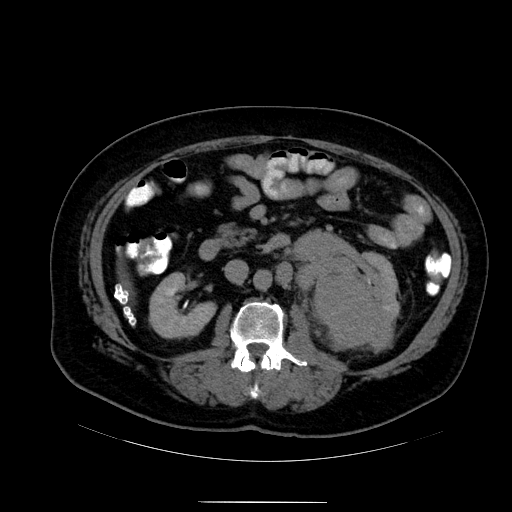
Axial slice of a contrast-enhanced CT (delayed phase), soft-tissue window (W 400, L 90).
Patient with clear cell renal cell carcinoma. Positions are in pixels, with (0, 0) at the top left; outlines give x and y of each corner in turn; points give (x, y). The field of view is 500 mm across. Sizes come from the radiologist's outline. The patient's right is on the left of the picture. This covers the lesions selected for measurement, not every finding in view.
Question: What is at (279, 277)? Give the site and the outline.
Answer: Para-aortic lymph node, 1.8 cm in short axis; <outline>285 261 291 265 292 276 286 283 277 284 275 280 275 270 280 262</outline>.
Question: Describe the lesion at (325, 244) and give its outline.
Answer: Venous tumor thrombus, 6.2 × 3.7 cm; <outline>318 228 332 233 336 241 335 248 327 257 314 283 308 288 302 288 297 284 296 271 305 260 294 256 292 250 293 242 310 229</outline>.
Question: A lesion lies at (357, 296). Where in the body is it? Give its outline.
Answer: Tumor in the left kidney, 10.6 × 7.8 cm; <outline>335 255 348 257 362 275 379 277 394 289 399 309 395 320 394 341 390 348 375 352 368 345 337 351 331 347 326 329 315 319 313 310 315 289 326 262</outline>.